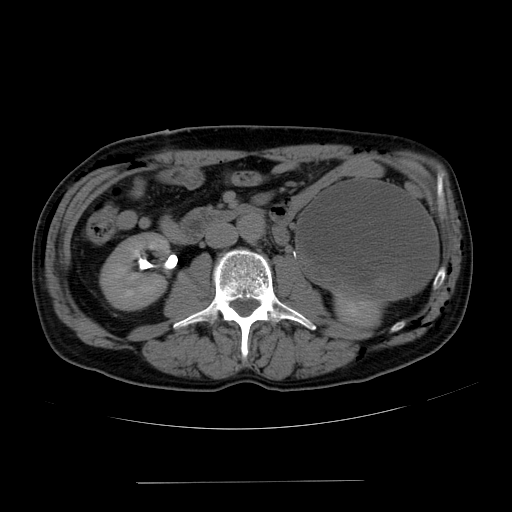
Picture 1: Contrast-enhanced CT, axial slice, soft-tissue window (W 400, L 90).
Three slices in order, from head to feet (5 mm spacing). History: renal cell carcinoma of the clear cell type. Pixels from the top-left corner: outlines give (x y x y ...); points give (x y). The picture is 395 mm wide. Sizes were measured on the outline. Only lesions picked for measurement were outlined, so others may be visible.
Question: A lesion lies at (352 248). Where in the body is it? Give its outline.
Answer: Mass in the left kidney, 114 × 94 mm, mean 25 HU; outline (355 178 380 180 402 187 422 204 434 222 439 253 433 276 417 292 393 300 350 298 310 280 300 268 295 250 297 221 309 201 328 187).
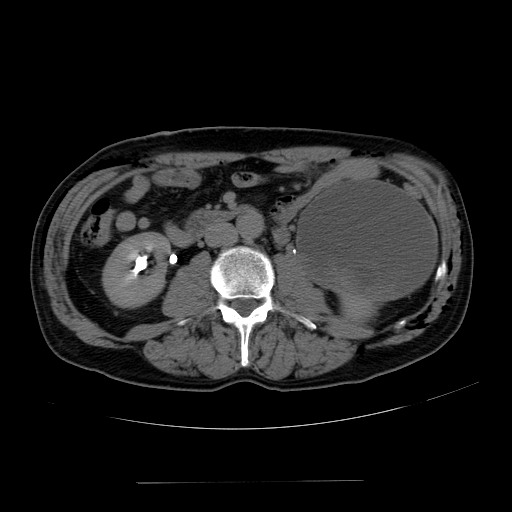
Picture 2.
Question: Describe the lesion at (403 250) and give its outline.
Answer: Mass in the left kidney, 112 × 92 mm, averaging 25 HU; outline (372 180 399 187 420 203 433 223 437 239 435 264 423 285 394 299 363 299 331 290 318 284 306 274 297 255 296 232 303 210 318 193 343 181).
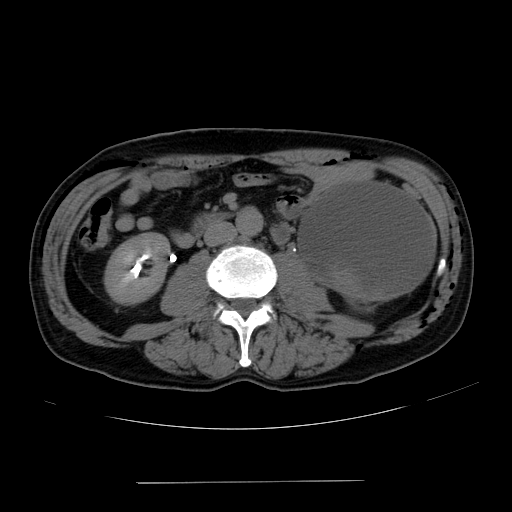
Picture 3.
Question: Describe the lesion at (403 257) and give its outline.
Answer: Mass in the left kidney, 108 × 90 mm, averaging 25 HU; outline (371 181 399 188 412 196 432 219 436 232 433 262 423 281 404 294 376 299 341 292 315 279 300 258 298 230 305 210 319 193 345 182).